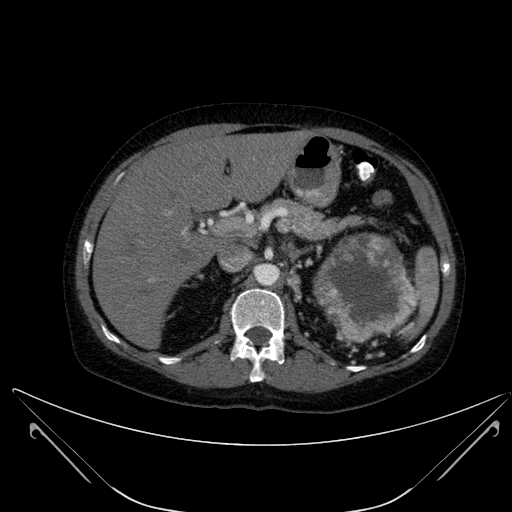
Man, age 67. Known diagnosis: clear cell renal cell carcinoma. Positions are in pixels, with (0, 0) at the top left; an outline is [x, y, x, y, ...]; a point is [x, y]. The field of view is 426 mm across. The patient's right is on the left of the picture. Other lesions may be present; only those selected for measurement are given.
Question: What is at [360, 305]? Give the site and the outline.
Answer: Mass in the left kidney, 9.4 × 8.7 cm, mean 60 HU; outline [359, 233, 375, 233, 387, 237, 399, 251, 416, 295, 415, 305, 408, 319, 389, 331, 361, 342, 343, 341, 337, 337, 337, 325, 332, 317, 316, 302, 314, 277, 340, 240].
Contrast-enhanced CT, axial slice, soft-tissue window (W 450, L 110), mean of 3 thin slices.